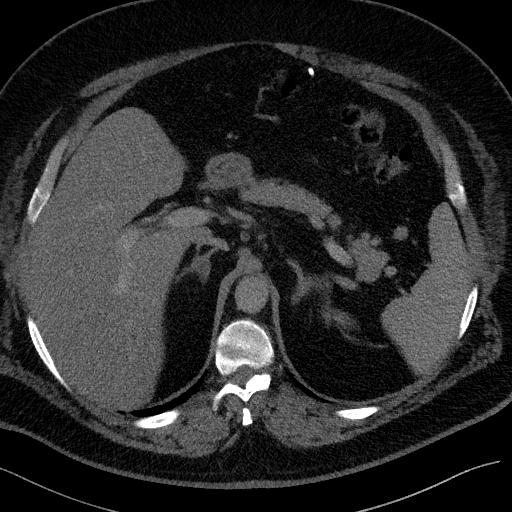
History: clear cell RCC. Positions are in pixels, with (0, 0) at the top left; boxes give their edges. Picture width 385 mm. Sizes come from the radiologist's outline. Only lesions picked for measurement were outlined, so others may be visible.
| Finding | Details | Position |
|---|---|---|
| Right adrenal lesion | 1.6 × 1.3 cm, mean 25 HU | box (left=191, top=256, right=210, bottom=274) |
| Abdominal lymph node | 1.0 cm in short axis, averaging 50 HU | box (left=393, top=226, right=407, bottom=239) |
CT, axial slice, soft-tissue window (W 450, L 110).